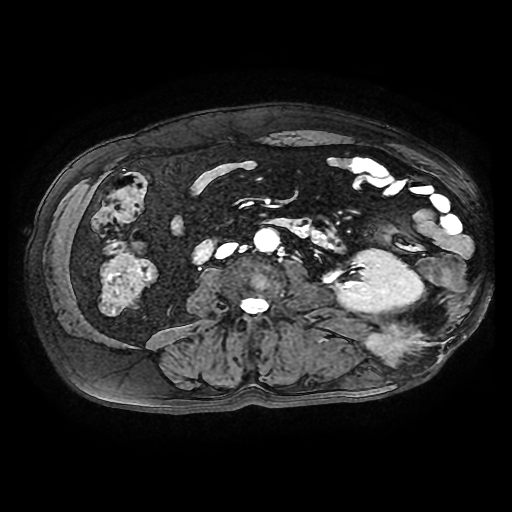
TECHNIQUE: Axial slice of a balanced steady-state MRI.
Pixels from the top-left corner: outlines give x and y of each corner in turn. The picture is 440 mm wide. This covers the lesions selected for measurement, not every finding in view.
FINDINGS: The picture shows a mass in the posterior abdominal wall, 53 mm in long axis; <outline>400 321 423 333 421 341 423 350 405 358 396 368 366 350 363 342 387 324</outline>.